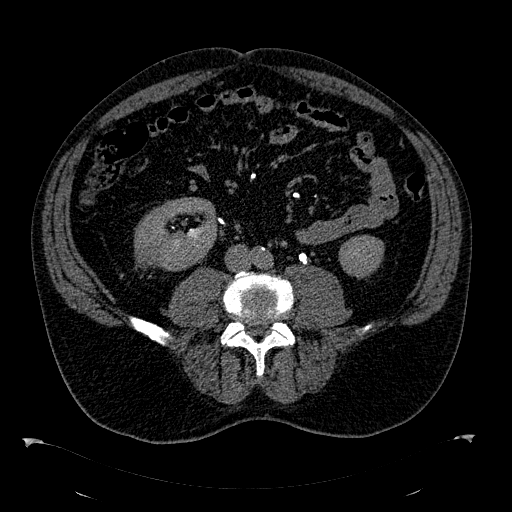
Picture 1: Delayed-phase CT, axial slice, soft-tissue window.
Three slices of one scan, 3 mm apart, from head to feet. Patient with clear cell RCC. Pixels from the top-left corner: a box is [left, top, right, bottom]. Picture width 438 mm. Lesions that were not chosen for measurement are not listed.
Selected for measurement:
- Outer part of the right renal mass: 31 mm in long axis; box [134, 237, 164, 269]
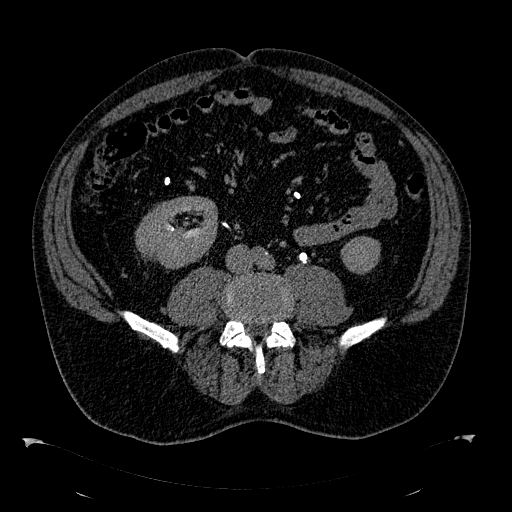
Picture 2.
- Edge of the right renal mass: 21 × 16 mm; box [136, 240, 157, 259]
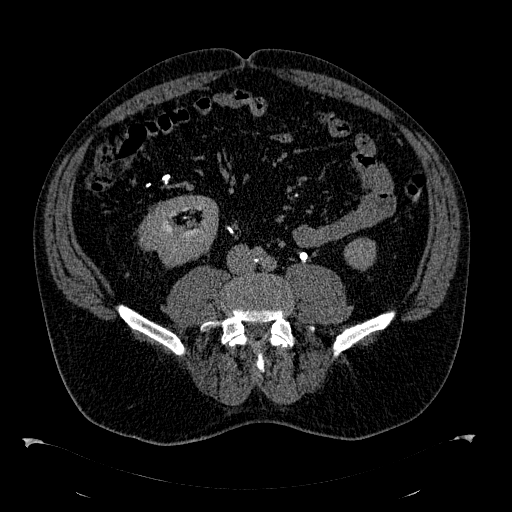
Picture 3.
- Outer part of the right renal mass: 11 mm in long axis; box [140, 243, 151, 251]